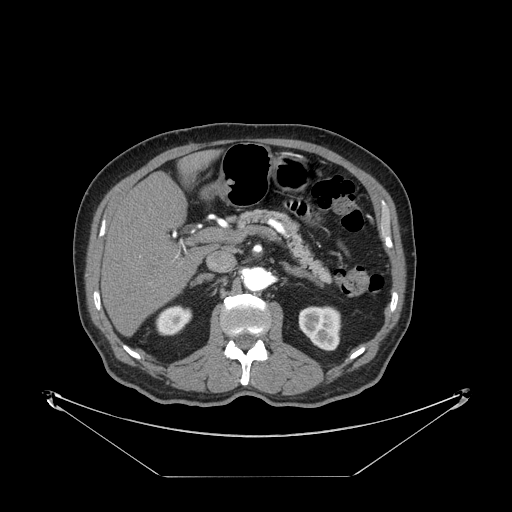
Axial slice of a contrast-enhanced CT, soft-tissue window, mean of 5 thin slices.
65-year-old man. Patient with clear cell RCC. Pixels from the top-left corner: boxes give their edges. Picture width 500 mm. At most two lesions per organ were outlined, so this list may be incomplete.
- Portal lymph node: 12 × 7 mm; box (left=186, top=239, right=197, bottom=245)